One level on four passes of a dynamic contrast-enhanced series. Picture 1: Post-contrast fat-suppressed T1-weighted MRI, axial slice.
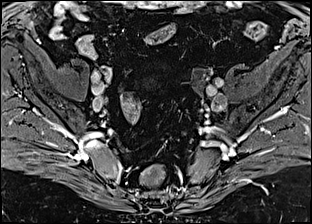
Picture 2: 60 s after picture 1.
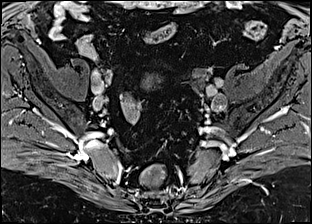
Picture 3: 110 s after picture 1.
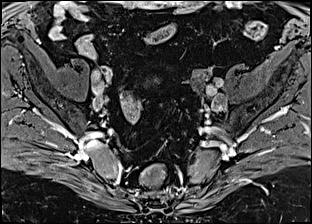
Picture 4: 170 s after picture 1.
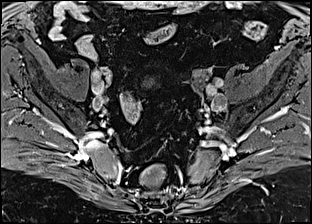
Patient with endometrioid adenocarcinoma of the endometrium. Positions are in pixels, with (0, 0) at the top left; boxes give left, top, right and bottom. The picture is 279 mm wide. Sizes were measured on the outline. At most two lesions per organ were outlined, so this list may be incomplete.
- Outer part of the uterus: 16 × 12 mm; <box>141 77 156 89</box>
- Left iliac lymph node: 14 mm in short axis; <box>210 93 227 111</box>